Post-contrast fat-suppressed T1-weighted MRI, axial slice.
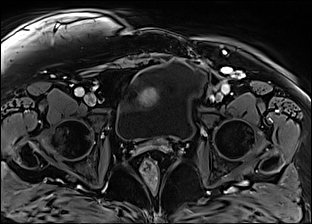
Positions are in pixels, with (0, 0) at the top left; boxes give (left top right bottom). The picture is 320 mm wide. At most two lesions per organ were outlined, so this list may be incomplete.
The outer part of the uterus is seen (23 × 20 mm); box (139 87 159 106).